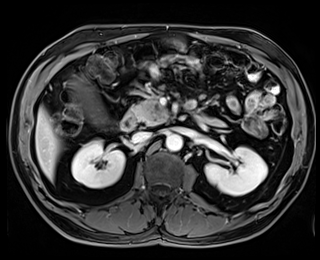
Picture 1: Post-contrast fat-suppressed T1-weighted MRI, axial slice.
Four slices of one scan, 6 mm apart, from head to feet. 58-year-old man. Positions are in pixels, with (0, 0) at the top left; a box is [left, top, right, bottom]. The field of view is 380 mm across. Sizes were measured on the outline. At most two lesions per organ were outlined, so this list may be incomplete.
FINDINGS: Outer part of the mass in the head of the pancreas: 14 × 11 mm; box [150, 102, 160, 111].
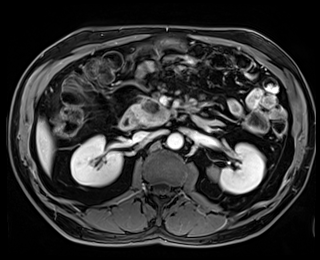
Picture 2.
FINDINGS: A mass in the head of the pancreas is seen (24 mm in long axis); box [141, 99, 160, 114].
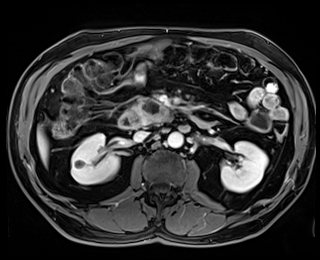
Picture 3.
FINDINGS: Mass in the head of the pancreas: 25 × 18 mm; box [141, 98, 160, 114].
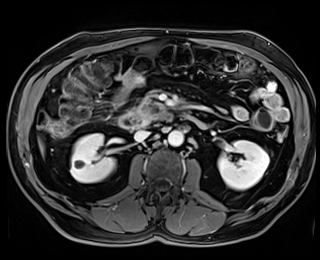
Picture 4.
FINDINGS: A mass in the head of the pancreas is seen (26 × 17 mm); box [141, 101, 162, 115].
IMPRESSION: Pathology of the mass in the head of the pancreas: pancreatic ductal adenocarcinoma.